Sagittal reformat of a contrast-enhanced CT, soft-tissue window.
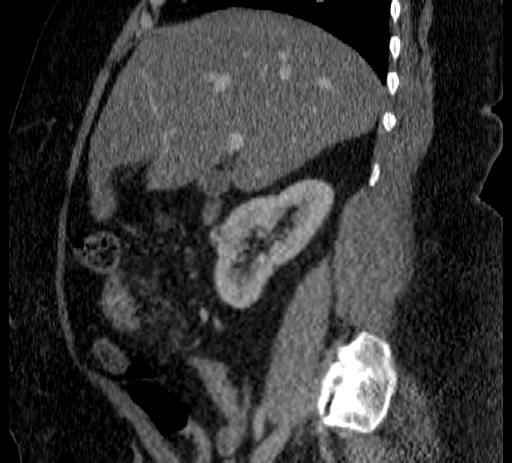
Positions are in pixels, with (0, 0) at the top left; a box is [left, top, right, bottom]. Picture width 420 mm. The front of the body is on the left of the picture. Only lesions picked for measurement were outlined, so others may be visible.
- Lesion in the right kidney: 20 × 16 mm; box [208, 225, 230, 245]